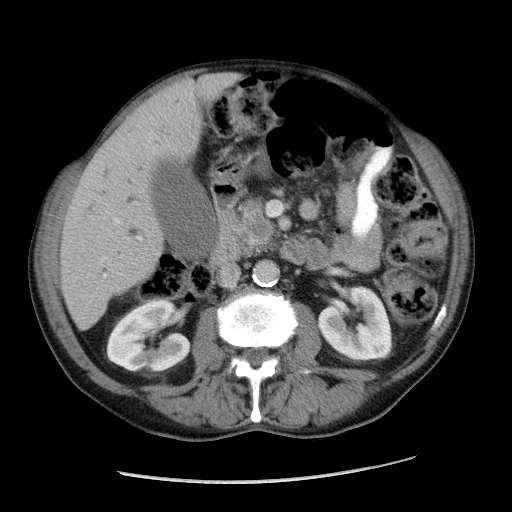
Picture 1: Contrast-enhanced CT, axial slice, soft-tissue window.
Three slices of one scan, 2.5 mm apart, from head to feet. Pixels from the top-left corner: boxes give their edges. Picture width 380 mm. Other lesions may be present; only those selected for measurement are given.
Tumor in the head of the pancreas: 18 × 11 mm; box (left=248, top=221, right=270, bottom=236).
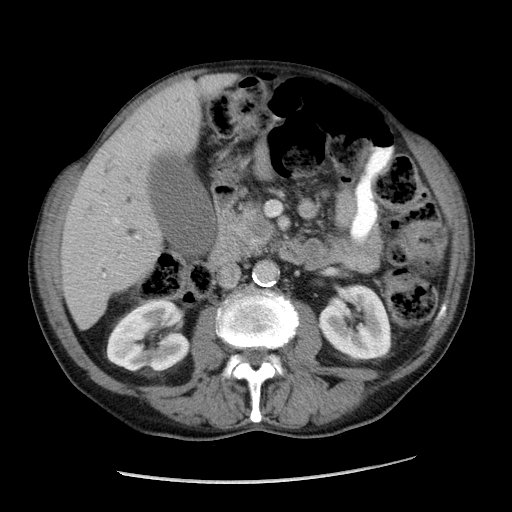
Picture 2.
The picture shows a tumor in the head of the pancreas, 20 × 12 mm; box (left=246, top=219, right=271, bottom=235).
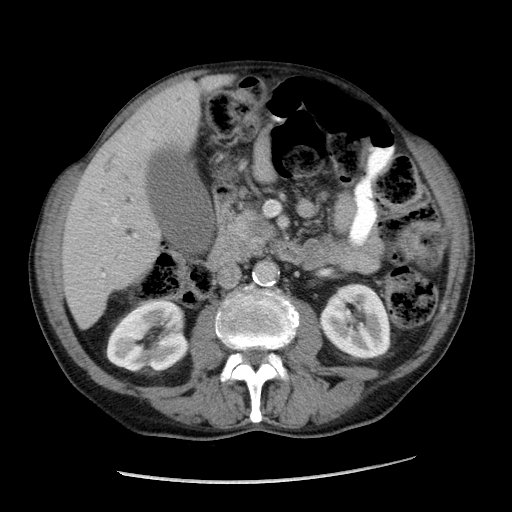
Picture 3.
Tumor in the head of the pancreas: 25 mm in long axis; box (left=245, top=218, right=277, bottom=236).
Pathology of the tumor in the head of the pancreas: ductal adenocarcinoma of the pancreas.